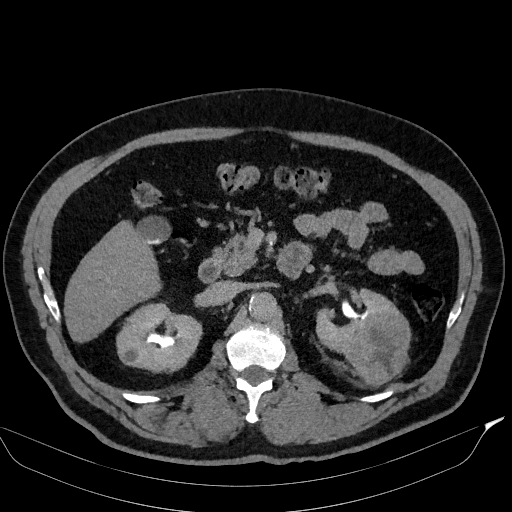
Axial slice of a contrast-enhanced CT (delayed phase), soft-tissue window (W 350, L 50).
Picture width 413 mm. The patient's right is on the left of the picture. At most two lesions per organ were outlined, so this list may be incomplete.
The picture shows a mass in the left kidney, 7.3 × 5.5 cm, averaging 45 HU.
Tissue diagnosis of the mass in the left kidney: clear cell renal cell carcinoma.